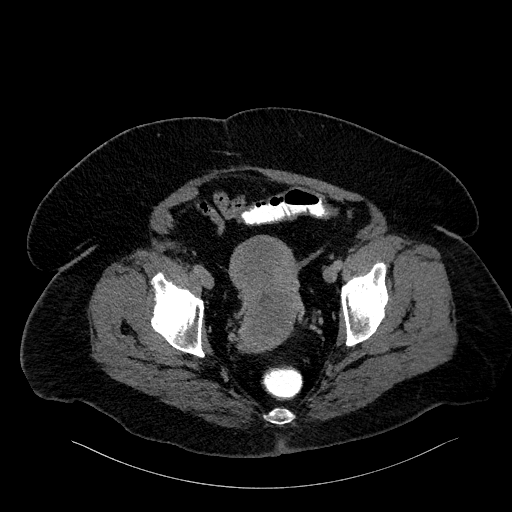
Picture 1: Axial slice of a CT, soft-tissue window.
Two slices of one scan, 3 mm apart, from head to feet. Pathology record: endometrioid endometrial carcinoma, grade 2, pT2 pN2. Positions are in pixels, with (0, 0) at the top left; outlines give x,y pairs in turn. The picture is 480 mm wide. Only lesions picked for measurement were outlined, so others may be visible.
- Uterus with the tumor inside it: 113 × 65 mm; outline (265,235,280,239,292,253,297,267,299,303,293,327,284,340,261,353,247,353,239,350,236,345,236,334,247,305,229,274,230,260,242,241,249,237)
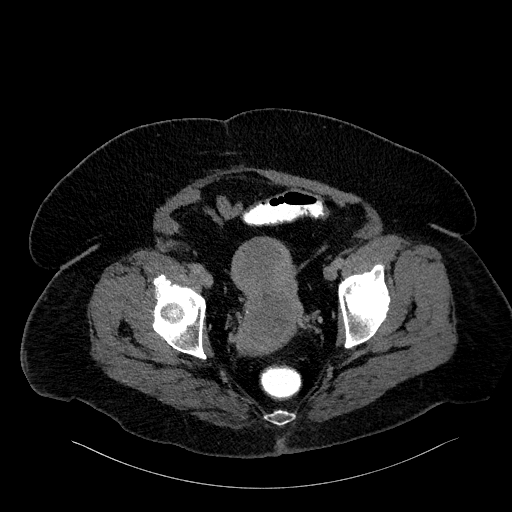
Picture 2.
- Uterus with the tumor inside it: 114 × 64 mm; outline (268,236,288,249,301,310,295,331,283,345,263,354,245,355,237,349,236,339,246,314,247,299,233,279,231,257,245,241)